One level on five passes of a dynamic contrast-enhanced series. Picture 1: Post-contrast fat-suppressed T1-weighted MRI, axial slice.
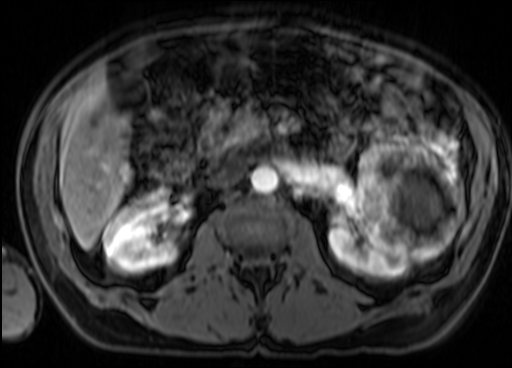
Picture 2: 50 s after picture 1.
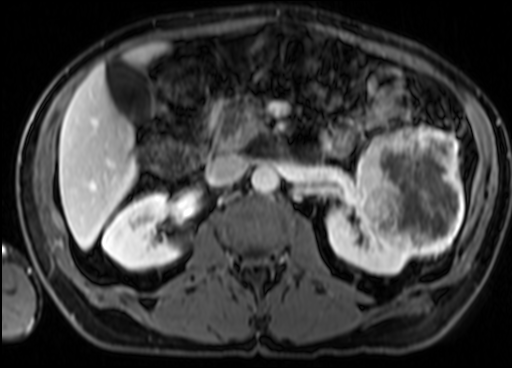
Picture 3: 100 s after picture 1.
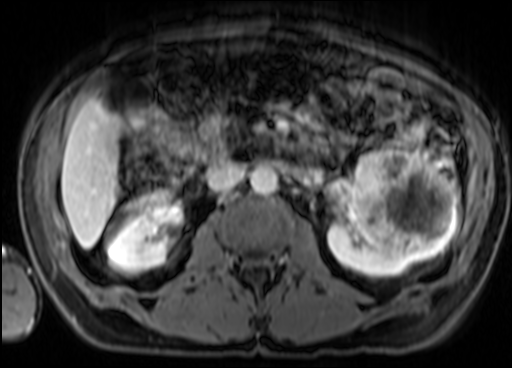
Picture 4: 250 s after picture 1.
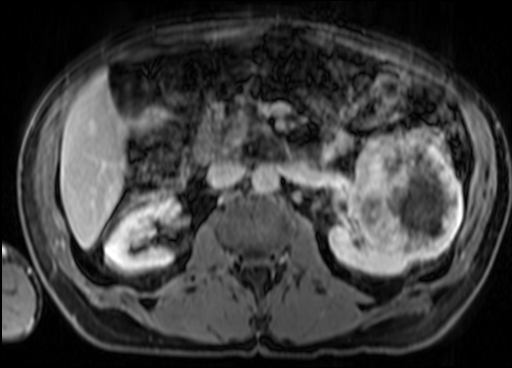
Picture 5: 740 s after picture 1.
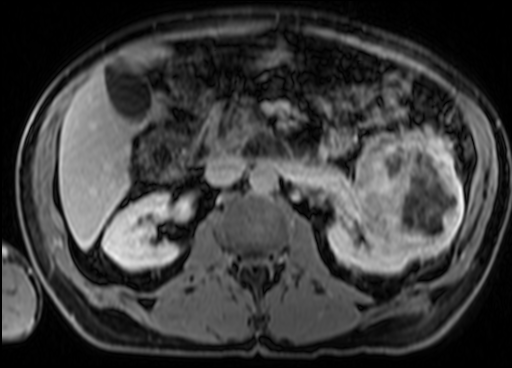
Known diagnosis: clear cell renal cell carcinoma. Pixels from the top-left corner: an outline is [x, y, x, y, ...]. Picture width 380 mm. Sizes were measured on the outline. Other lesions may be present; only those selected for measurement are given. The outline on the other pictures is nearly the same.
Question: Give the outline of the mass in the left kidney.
Answer: Outline [412, 130, 438, 134, 447, 141, 457, 167, 461, 208, 460, 220, 448, 242, 437, 248, 407, 253, 382, 246, 364, 226, 355, 204, 355, 177, 361, 150, 371, 138, 382, 134], 96 × 84 mm.